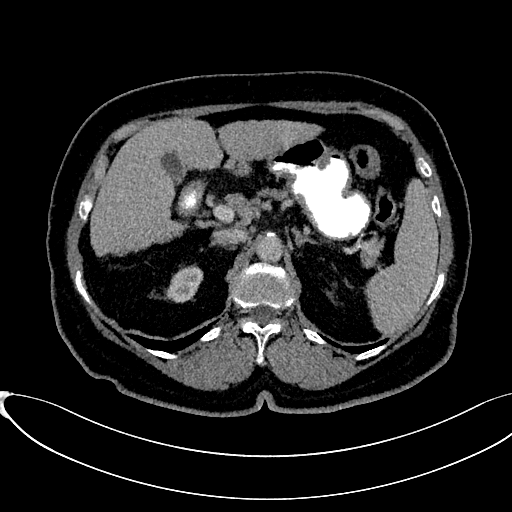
Picture 1: Contrast-enhanced CT (venous phase), axial slice, soft-tissue window.
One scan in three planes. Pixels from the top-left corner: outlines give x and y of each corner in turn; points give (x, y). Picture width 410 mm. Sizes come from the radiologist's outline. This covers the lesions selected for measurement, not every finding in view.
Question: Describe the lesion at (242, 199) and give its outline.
Answer: Perihepatic lymph node, 18 × 14 mm; <outline>240 193 245 195 245 202 241 211 237 212 226 202 226 194</outline>.
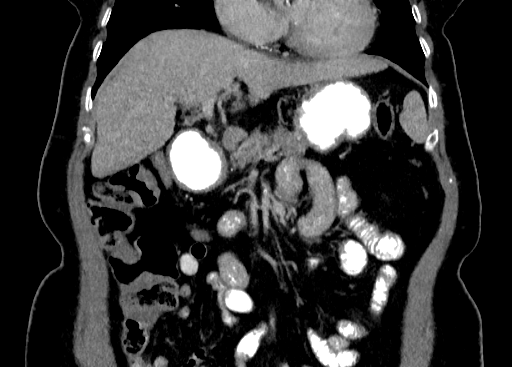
Picture 2: Venous-phase CT, coronal reformat, soft-tissue window (W 300, L 70).
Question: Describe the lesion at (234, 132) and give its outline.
Answer: Perihepatic lymph node, 13 mm in short axis; <outline>230 126 240 127 245 131 245 133 242 135 242 137 234 149 227 150 224 147 222 140 225 131</outline>.
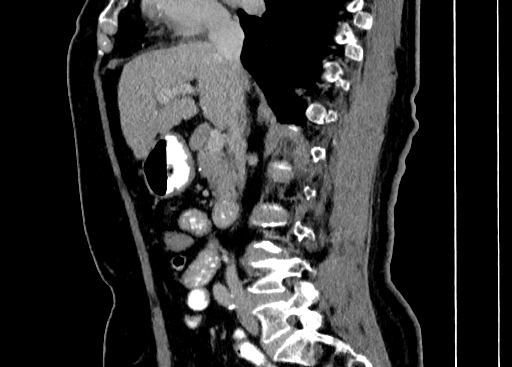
Picture 3: Venous-phase CT, sagittal reformat, soft-tissue window.
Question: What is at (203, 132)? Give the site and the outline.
Answer: Perihepatic lymph node, 25 × 13 mm; <outline>209 124 202 148 196 150 191 150 189 142 193 130 199 125</outline>.
Whole perihepatic lymph node: 22 × 14 mm across and 22 mm from top to bottom; volume about 2.9 mL.